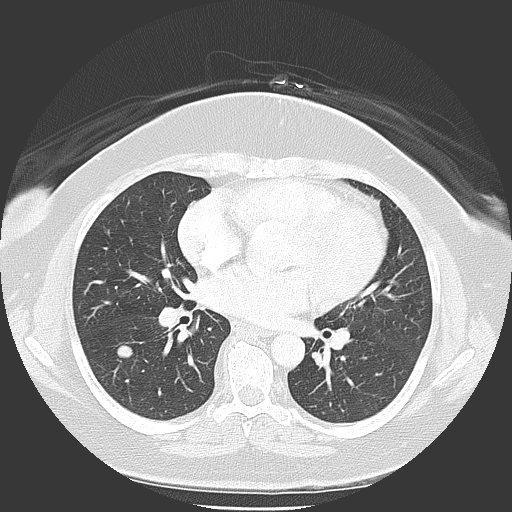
Picture 1: Axial slice of a CT through the chest, lung window.
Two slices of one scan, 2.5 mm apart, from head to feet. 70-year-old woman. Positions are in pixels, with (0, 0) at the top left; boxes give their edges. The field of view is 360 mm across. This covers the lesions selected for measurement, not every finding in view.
A right lung metastasis is seen (11 × 9 mm); box (left=117, top=345, right=131, bottom=357).
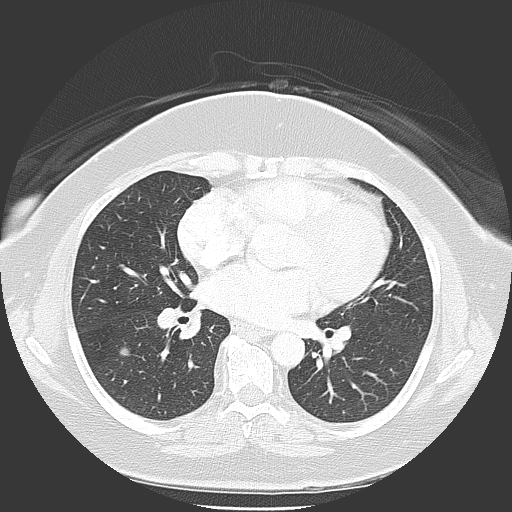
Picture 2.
The picture shows the edge of the right lung metastasis, 6 × 5 mm; box (left=120, top=349, right=128, bottom=355).